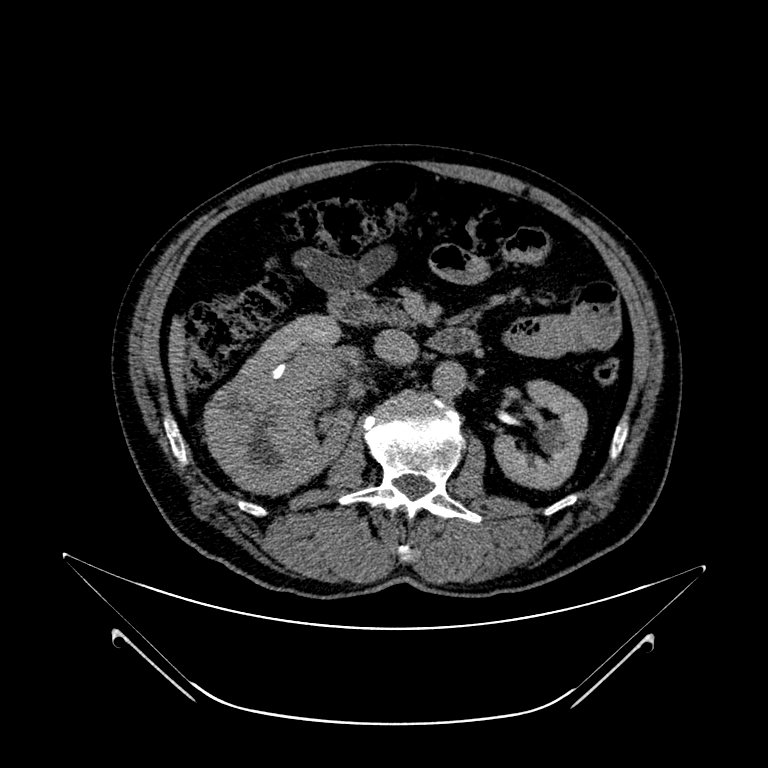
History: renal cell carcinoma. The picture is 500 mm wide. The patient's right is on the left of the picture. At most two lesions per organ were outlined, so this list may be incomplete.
FINDINGS:
1. The outlined region in the right kidney is seen (101 mm in long axis, mean 55 HU).
2. The picture shows a left renal lesion, 25 mm in long axis, about 35 HU.
Delayed-phase CT, axial slice, soft-tissue window (W 300, L 70), mean of 3 thin slices.